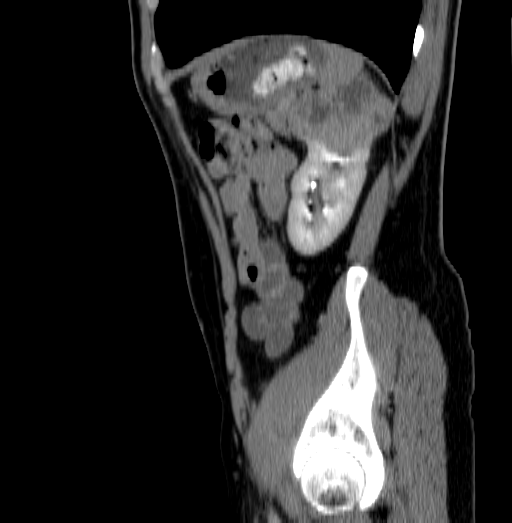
Delayed-phase CT, sagittal reformat, soft-tissue window (W 400, L 90).
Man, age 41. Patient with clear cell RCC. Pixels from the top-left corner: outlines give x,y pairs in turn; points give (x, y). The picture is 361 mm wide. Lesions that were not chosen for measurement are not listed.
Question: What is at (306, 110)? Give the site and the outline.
Answer: Mass in the left kidney, 75 mm in long axis, mean 70 HU; outline (350,77,368,77,386,95,393,113,385,130,378,139,371,141,366,151,355,152,350,156,335,156,326,151,322,144,297,139,288,125,287,112,292,99,306,89,327,89).